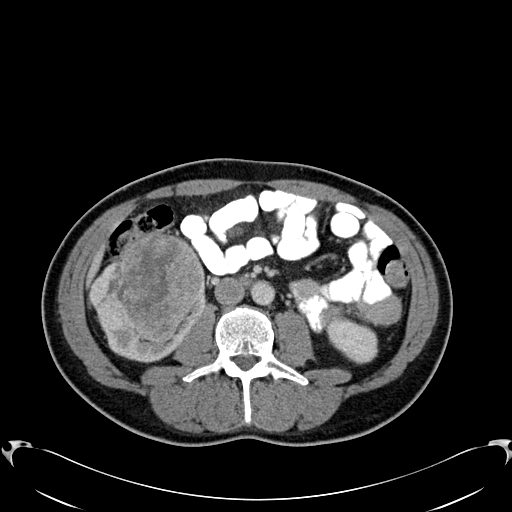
Picture 1: Axial slice of a CT, soft-tissue window.
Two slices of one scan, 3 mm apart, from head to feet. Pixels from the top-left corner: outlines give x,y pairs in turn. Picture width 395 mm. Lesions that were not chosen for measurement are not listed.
The outlined region in the right kidney is seen; outline (107,300,114,300,118,301,124,305,128,309,130,315,128,324,125,327,119,329,111,329,103,326,100,321,98,315,98,308,101,302). The picture shows a tumor in the right kidney, 85 mm in long axis; outline (157,233,187,242,202,271,204,300,201,312,187,332,174,338,151,339,137,333,129,307,109,289,111,274,120,252,130,239,141,234).
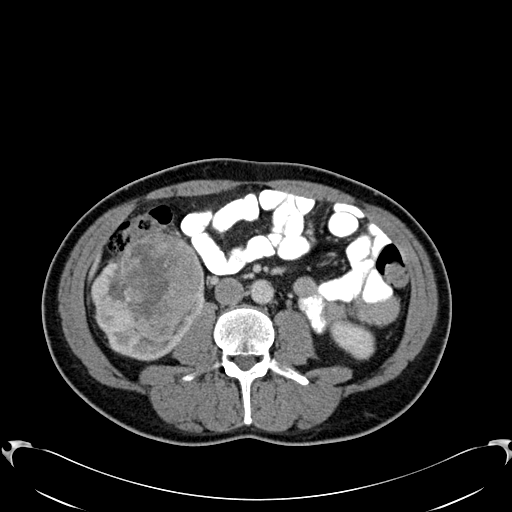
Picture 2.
The picture shows the outlined region in the right kidney, outline (113,299,123,302,129,307,132,317,130,324,121,331,109,331,99,325,95,317,95,310,102,300). A tumor in the right kidney is seen (86 mm in long axis); outline (152,231,176,235,191,245,200,266,202,298,196,317,182,333,166,341,150,341,136,330,133,311,116,287,117,264,127,243,137,235).
Pathology of the tumor in the right kidney: clear cell renal cell carcinoma.